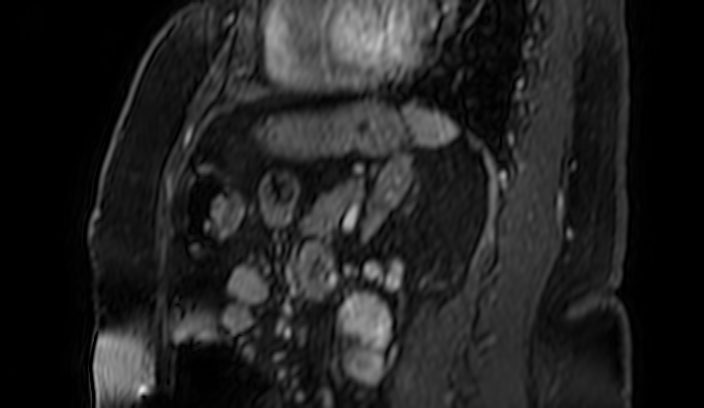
Sagittal reformat of a post-contrast fat-suppressed T1-weighted MRI.
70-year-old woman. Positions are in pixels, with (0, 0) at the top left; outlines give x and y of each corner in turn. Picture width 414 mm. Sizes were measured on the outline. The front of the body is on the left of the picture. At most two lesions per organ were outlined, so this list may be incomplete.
| Finding | Details | Position |
|---|---|---|
| Left renal mass | 58 × 33 mm | <outline>353 291 379 293 392 322 388 329 392 332 379 381 369 387 359 386 355 378 351 376 345 362 344 349 336 345 344 338 340 335 342 331 337 323 337 314 342 312 345 294</outline> |
| Left adrenal lesion | 39 × 20 mm | <outline>391 158 400 158 410 176 409 185 399 200 391 202 383 216 369 216 367 204 372 184 381 166</outline> |
The left renal mass proved to be clear cell RCC.